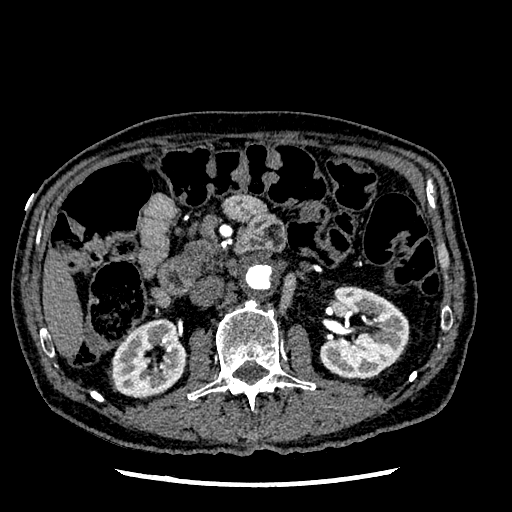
TECHNIQUE: Axial slice of an arterial-phase CT, soft-tissue window (W 300, L 70).
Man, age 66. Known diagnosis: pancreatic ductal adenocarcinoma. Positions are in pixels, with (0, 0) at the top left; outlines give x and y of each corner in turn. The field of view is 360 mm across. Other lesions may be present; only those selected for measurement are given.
FINDINGS: Tumor in the head of the pancreas: 23 × 20 mm; <outline>201 239 208 241 212 245 214 250 214 256 210 262 199 268 190 264 185 261 183 257 183 252 185 247 189 243 195 240</outline>.